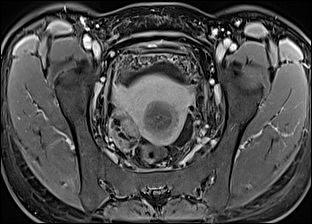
Picture 1: Oblique axial slice of a post-contrast fat-suppressed T1-weighted MRI.
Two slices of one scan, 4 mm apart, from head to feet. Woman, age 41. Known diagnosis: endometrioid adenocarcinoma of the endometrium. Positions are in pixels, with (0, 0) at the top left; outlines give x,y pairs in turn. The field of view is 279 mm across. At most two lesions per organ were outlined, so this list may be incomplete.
FINDINGS: Uterus with the tumor inside it: 65 × 56 mm; outline (150,74,173,79,188,95,184,124,177,138,167,144,155,144,145,139,126,106,127,88).
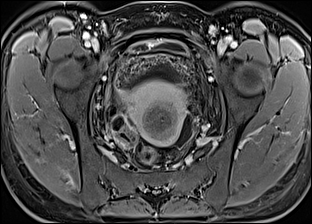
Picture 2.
FINDINGS: The uterus with the tumor inside it is seen (62 × 52 mm); outline (151,79,160,79,175,85,185,98,186,115,182,128,175,141,165,146,147,142,140,134,128,110,129,91).